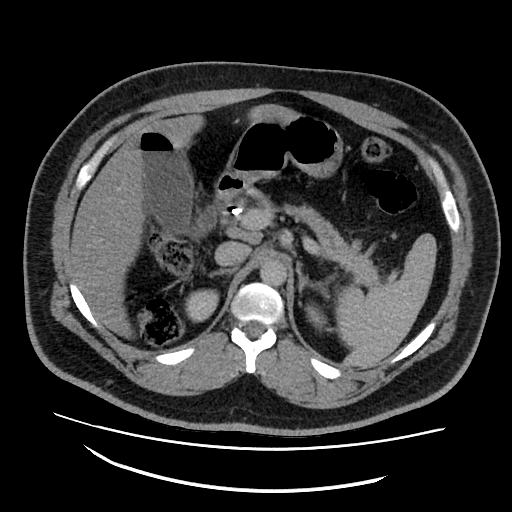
Picture 1: CT, axial slice, soft-tissue window (W 350, L 50).
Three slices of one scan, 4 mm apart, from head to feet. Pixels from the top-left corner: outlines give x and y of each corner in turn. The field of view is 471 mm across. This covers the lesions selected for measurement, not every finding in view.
Selected for measurement: Retroperitoneal lymph node: 34 × 12 mm; <outline>228 226 234 226 248 232 258 232 262 234 262 237 260 243 254 244 244 239 230 238 227 236 226 232</outline>.
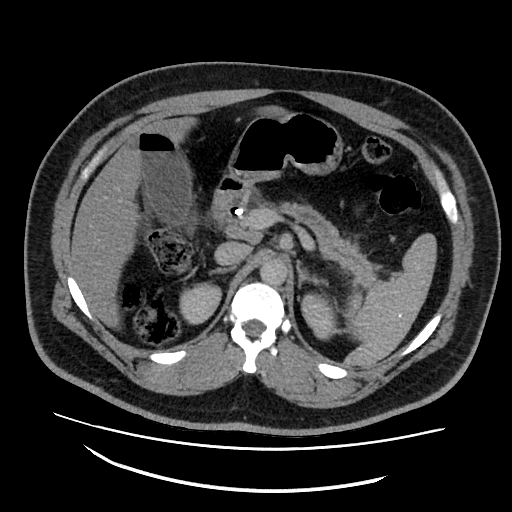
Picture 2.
Retroperitoneal lymph node: 12 mm in short axis; <outline>227 225 230 225 245 231 260 232 262 236 258 243 253 244 238 237 228 236 225 231</outline>.
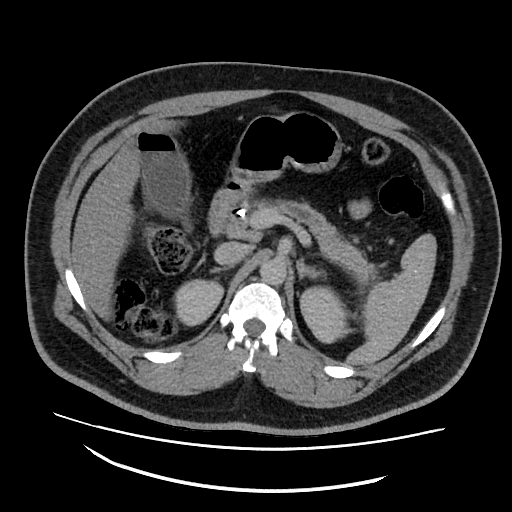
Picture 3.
The picture shows a retroperitoneal lymph node, 14 mm in short axis; <outline>231 222 259 232 260 237 255 242 233 239 228 237 226 229 228 224</outline>.